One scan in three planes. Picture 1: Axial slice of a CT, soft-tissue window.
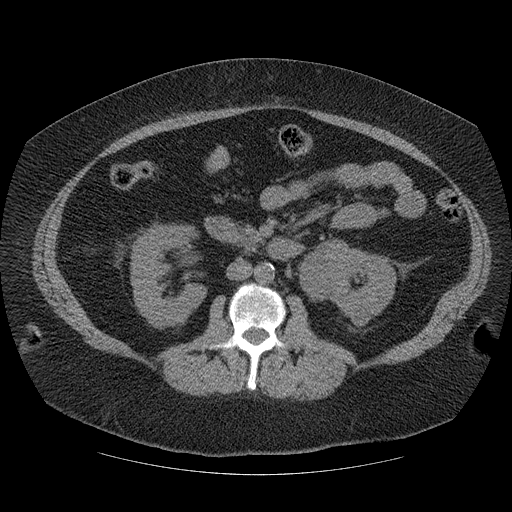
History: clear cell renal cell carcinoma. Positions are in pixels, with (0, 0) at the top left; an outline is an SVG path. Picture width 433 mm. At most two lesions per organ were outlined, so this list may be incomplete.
- Left renal mass: 5.7 cm in long axis; outline M324 241H344L349 247V264L342 283L327 298L312 300L303 290L299 278L304 258Z
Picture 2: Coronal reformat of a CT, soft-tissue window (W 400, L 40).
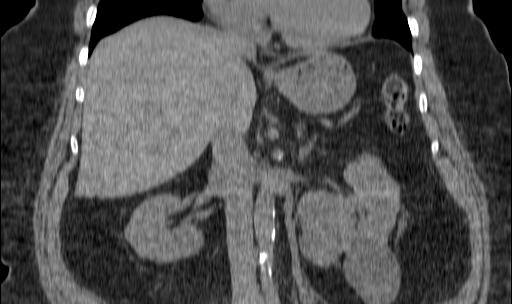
- Left renal mass: 6.8 cm in long axis; outline M327 189L342 198L348 205L340 254L327 268H319L303 256L301 249L302 233L300 218L296 213L300 199L310 190Z
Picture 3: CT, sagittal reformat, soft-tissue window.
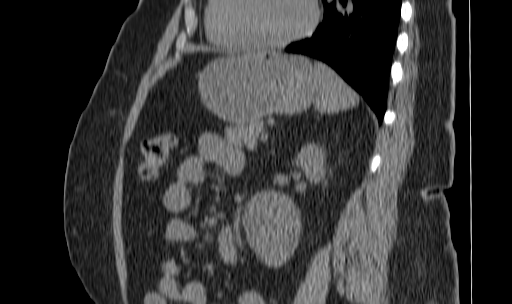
- Left renal mass: 6.9 cm in long axis; outline M263 189L286 193L296 205L299 218V237L292 256L277 268H271L260 259L242 225L246 205L255 193Z
Whole left renal mass: 5.7 × 3.8 × 6.8 cm (long axis, short axis, height); volume about 74 mL. Its size fits the recorded stage, pT1b.